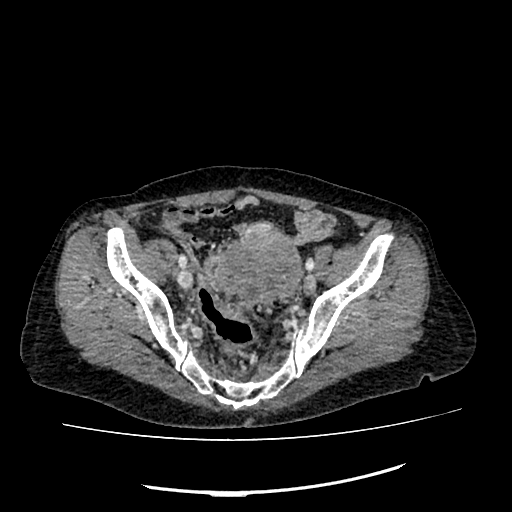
Picture 1: Axial slice of a contrast-enhanced CT, soft-tissue window (W 360, L 60).
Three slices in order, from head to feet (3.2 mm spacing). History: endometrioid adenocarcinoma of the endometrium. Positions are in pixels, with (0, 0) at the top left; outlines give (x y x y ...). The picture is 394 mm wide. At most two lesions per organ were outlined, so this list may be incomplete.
Selected for measurement:
- Mass in the pelvis: 6.7 cm in long axis, about 60 HU; outline (275 236 283 236 293 242 301 260 301 270 293 295 265 304 247 305 221 289 217 277 219 253 229 244 242 240 259 243)
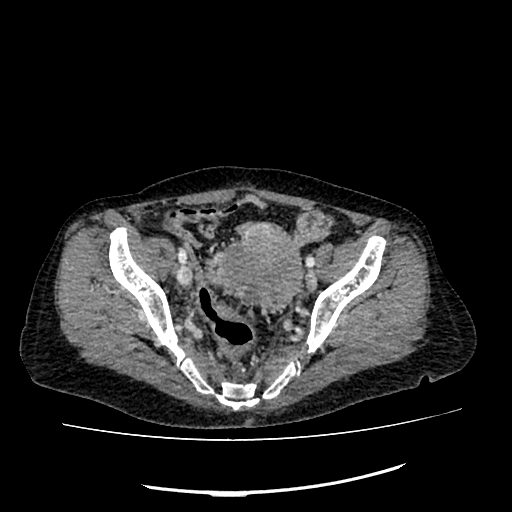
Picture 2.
- Mass in the pelvis: 6.4 × 5.4 cm, about 60 HU; outline (236 244 263 248 277 244 293 249 302 262 302 276 292 301 284 307 277 308 241 300 231 292 224 275 223 262 227 250)
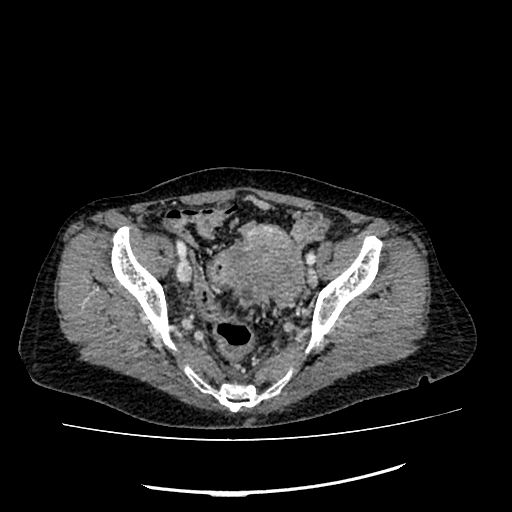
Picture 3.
- Mass in the pelvis: 6.3 cm in long axis, about 60 HU; outline (243 247 296 256 303 264 304 276 295 300 285 308 279 308 260 300 243 300 231 271 231 250)